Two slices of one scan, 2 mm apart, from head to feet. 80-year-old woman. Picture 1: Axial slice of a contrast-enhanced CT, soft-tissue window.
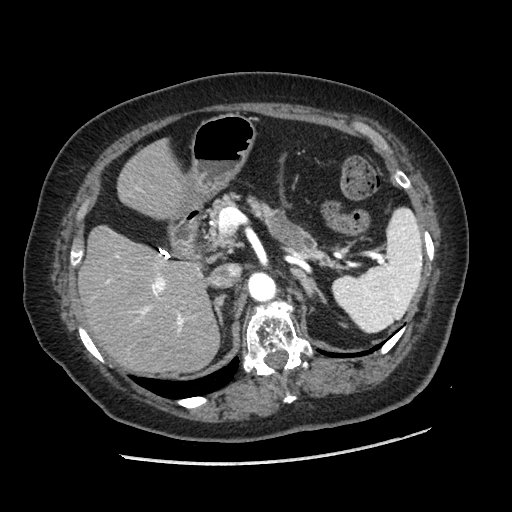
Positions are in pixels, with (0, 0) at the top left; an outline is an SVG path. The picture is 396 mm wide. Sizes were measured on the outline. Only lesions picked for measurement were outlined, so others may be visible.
- Mass in the pancreas: 38 × 16 mm; outline M274 211H281L286 219L298 230L302 238L303 243V247L302 250L298 251L294 250L289 246L281 243L270 233L267 224V218L270 212Z
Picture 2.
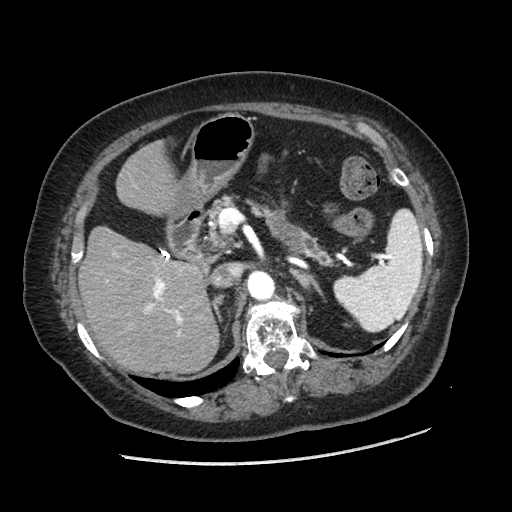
- Mass in the pancreas: 41 mm in long axis; outline M276 211L280 212L289 225L298 228L302 236L304 254L294 250L272 233L267 222V218L271 213Z